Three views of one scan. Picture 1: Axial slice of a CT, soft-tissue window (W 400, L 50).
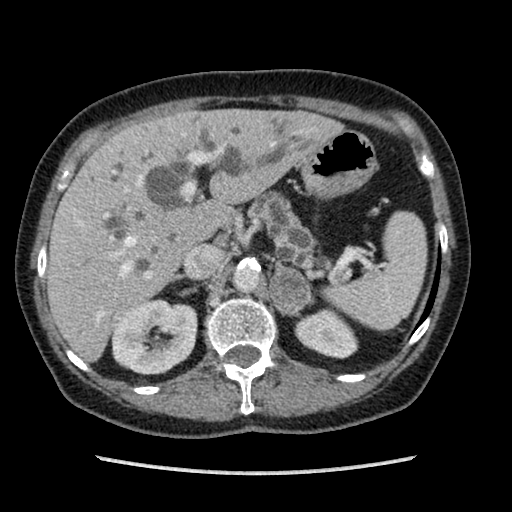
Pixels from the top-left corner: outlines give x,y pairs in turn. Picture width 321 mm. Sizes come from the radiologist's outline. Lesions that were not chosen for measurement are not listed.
- Mass in the left adrenal gland: 31 × 27 mm, mean 55 HU; outline (281,266,288,266,300,272,309,289,308,303,295,313,285,313,274,308,268,300,269,279,274,269)
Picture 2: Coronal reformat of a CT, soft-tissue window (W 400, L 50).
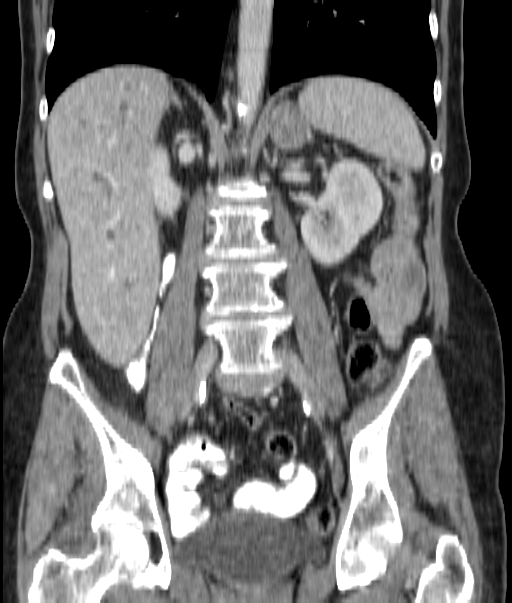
- Mass in the left adrenal gland: 30 × 26 mm, mean 65 HU; outline (297,105,301,106,309,129,309,137,306,146,280,147,271,138,268,131,269,120,273,112,279,106)
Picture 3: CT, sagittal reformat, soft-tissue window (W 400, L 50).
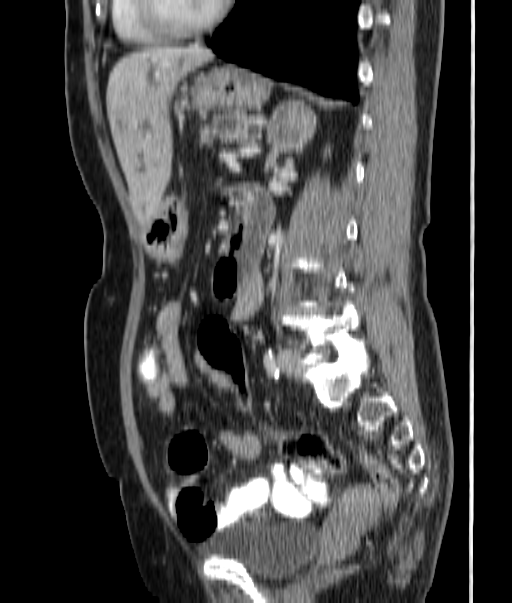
- Mass in the left adrenal gland: 34 mm in long axis, mean 65 HU; outline (282,105,308,105,313,111,316,121,313,132,301,147,275,147,266,132,275,112)
Over the whole scan the mass in the left adrenal gland measures 31 × 27 mm across and 27 mm from top to bottom, about 12 mL.